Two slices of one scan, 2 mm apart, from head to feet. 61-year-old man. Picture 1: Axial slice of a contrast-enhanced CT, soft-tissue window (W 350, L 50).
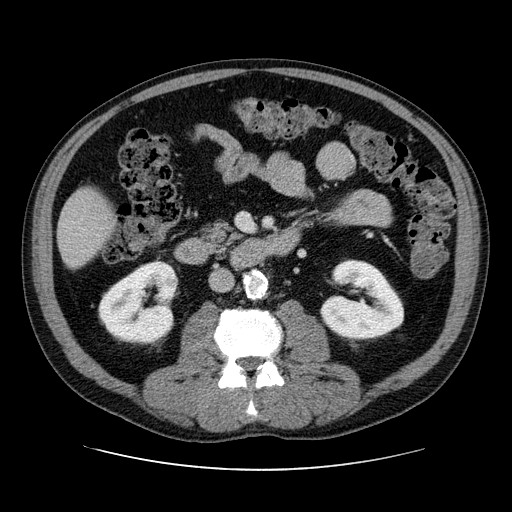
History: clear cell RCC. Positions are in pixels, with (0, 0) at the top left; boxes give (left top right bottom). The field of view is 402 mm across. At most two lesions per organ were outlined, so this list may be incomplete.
[{"finding": "lesion in the right kidney", "details": "1.1 cm in long axis, averaging 110 HU", "box": "(164 276 177 287)"}]
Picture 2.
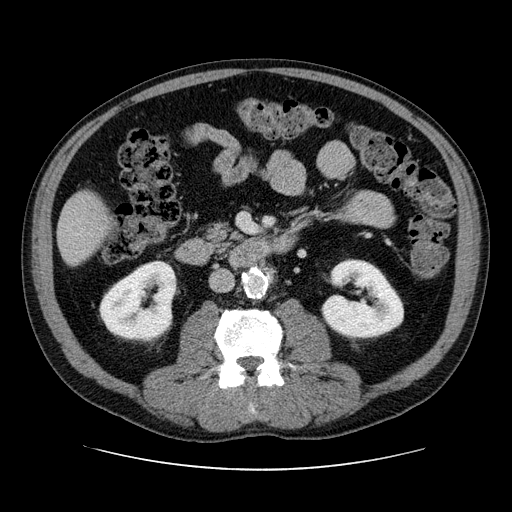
[{"finding": "lesion in the right kidney", "details": "0.9 cm in long axis", "box": "(166 277 175 286)"}]